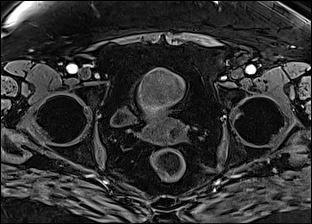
Picture 1: Fat-suppressed T1-weighted MRI, axial slice.
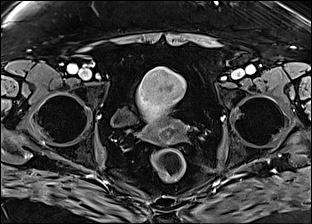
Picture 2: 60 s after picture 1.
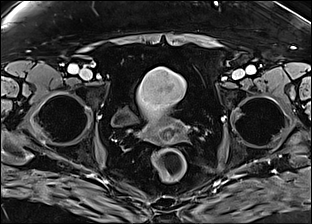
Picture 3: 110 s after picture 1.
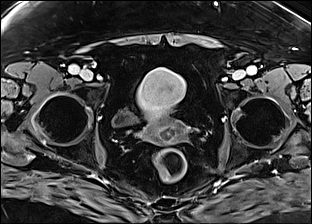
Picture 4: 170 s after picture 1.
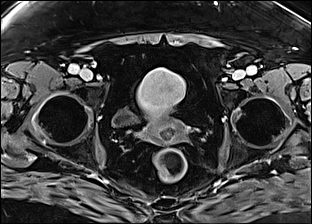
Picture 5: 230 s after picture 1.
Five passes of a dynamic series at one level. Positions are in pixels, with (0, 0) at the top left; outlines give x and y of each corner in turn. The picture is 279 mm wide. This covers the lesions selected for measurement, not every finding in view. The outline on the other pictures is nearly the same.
[{"finding": "tumor-bearing uterus", "details": "46 × 36 mm", "outline": "<outline>162 67 183 78 185 91 180 100 155 116 146 113 138 105 137 89 148 72</outline>"}]
Signal of the tumor-bearing uterus, relative to picture 1: 1.8× on picture 2, 1.9× on picture 3, 1.9× on picture 4 and 1.9× on picture 5.
Pathology of the tumor in the uterus: endometrioid adenocarcinoma of the endometrium.